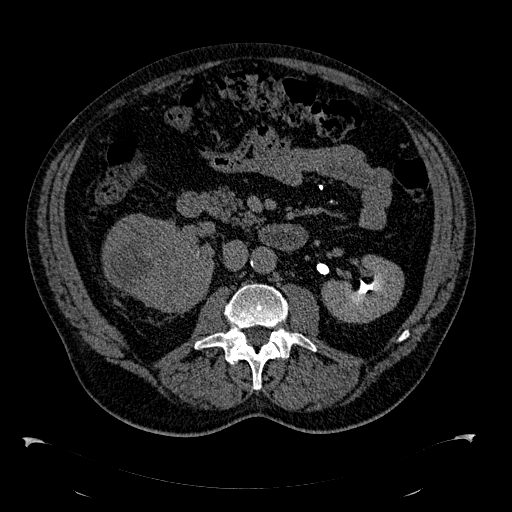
Axial slice of a contrast-enhanced CT (delayed phase), soft-tissue window (W 450, L 110).
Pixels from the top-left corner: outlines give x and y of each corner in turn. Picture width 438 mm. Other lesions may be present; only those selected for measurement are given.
Right renal mass: 98 × 72 mm, about 45 HU; <outline>133 214 147 215 171 224 187 242 209 256 213 262 209 283 202 297 183 309 156 309 145 305 134 294 112 285 102 267 102 253 112 226 122 217</outline>.
The right renal mass proved to be renal cell carcinoma of the clear cell type.